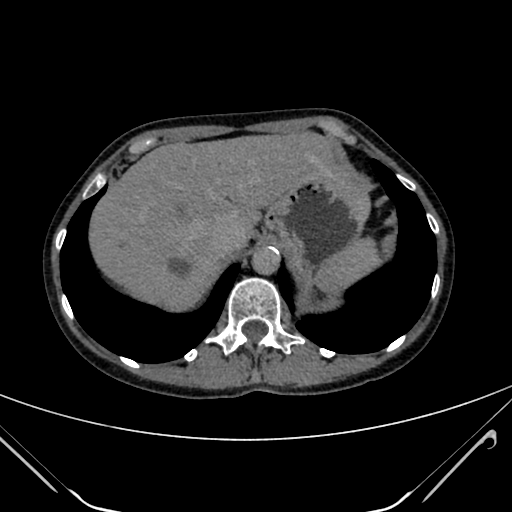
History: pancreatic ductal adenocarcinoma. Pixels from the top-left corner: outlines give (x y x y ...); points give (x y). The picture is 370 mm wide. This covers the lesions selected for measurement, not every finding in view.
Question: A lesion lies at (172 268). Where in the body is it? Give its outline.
Answer: Hepatic lesion, 19 mm in long axis, about 30 HU; outline (174 255 184 255 187 256 192 263 191 273 184 277 176 277 171 275 167 266 167 262 170 256).
Contrast-enhanced CT, axial slice, soft-tissue window (W 400, L 90).